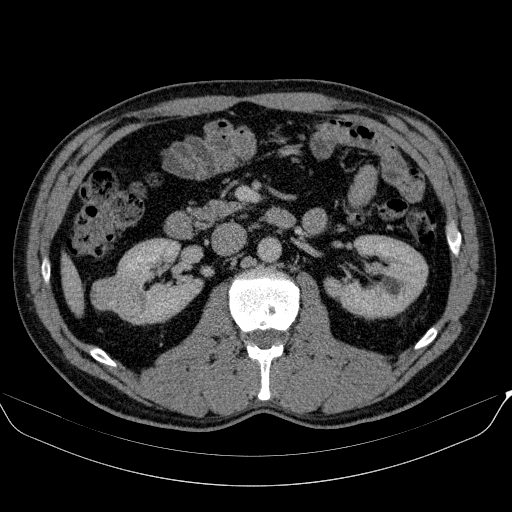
Picture 1: Contrast-enhanced CT, axial slice, soft-tissue window (W 360, L 60).
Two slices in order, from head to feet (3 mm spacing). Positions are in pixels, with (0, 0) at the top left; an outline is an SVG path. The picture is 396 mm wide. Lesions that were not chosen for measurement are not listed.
The picture shows a mass in the right kidney, 49 × 32 mm; outline M121 276L136 282L149 299L146 319L140 323H134L113 311L97 308L91 301L90 294L94 281L103 278Z.
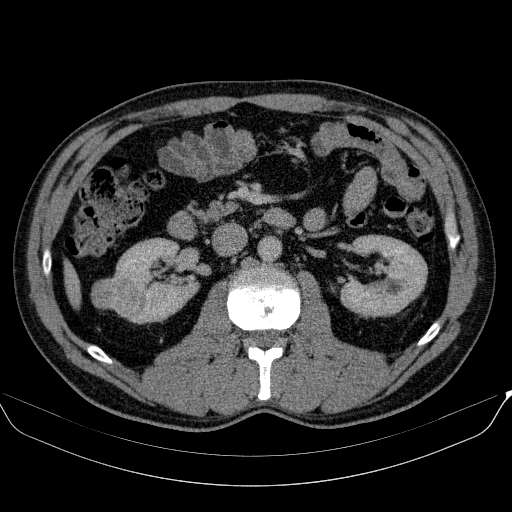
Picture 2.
The picture shows a mass in the right kidney, 48 × 29 mm; outline M114 277L132 281L146 297L145 316L140 321H134L113 310L96 306L91 296L93 283L100 279Z.
Tissue diagnosis of the mass in the right kidney: clear cell renal cell carcinoma.